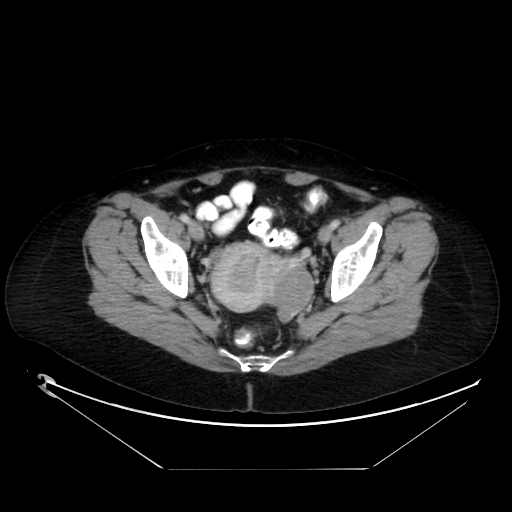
Axial slice of a contrast-enhanced CT, soft-tissue window (W 350, L 50).
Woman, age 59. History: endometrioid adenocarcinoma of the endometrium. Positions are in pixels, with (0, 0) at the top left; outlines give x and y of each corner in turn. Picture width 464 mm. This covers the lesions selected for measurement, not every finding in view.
- Tumor in the uterus: 45 mm in long axis; <outline>246 251 257 253 260 261 256 275 258 286 257 294 247 295 231 294 225 292 222 284 236 257</outline>